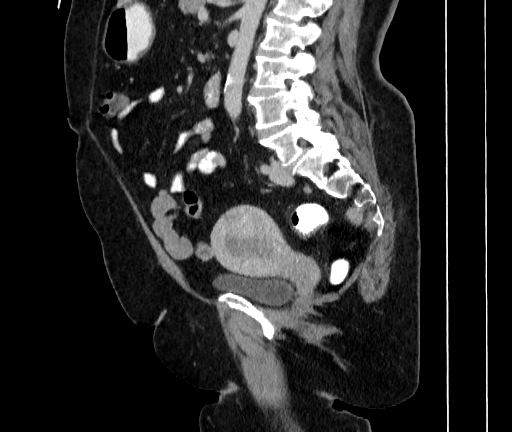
Venous-phase CT, sagittal reformat, soft-tissue window.
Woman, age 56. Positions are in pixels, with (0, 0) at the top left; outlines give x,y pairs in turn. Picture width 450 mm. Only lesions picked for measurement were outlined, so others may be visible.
Tumor-bearing uterus: 106 × 60 mm; outline (239,205,252,205,266,212,291,248,312,258,317,265,320,276,312,294,300,296,295,285,284,277,246,276,223,267,212,250,211,234,217,219,229,208).
The tumor in the uterus proved to be endometrioid endometrial carcinoma.